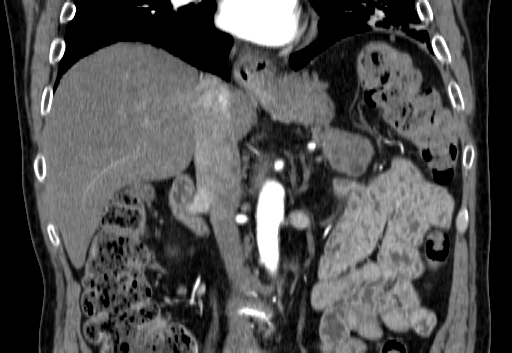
Contrast-enhanced CT (arterial phase), coronal reformat, soft-tissue window (W 360, L 60).
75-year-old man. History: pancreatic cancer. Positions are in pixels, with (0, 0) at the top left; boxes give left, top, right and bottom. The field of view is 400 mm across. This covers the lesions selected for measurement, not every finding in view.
[{"finding": "tumor in the pancreas", "details": "52 × 34 mm, about 40 HU", "box": "<box>313 130 373 175</box>"}]